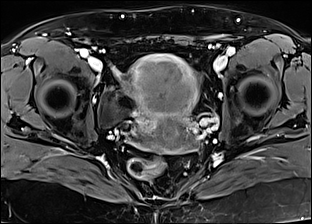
Picture 1: Axial slice of a post-contrast fat-suppressed T1-weighted MRI.
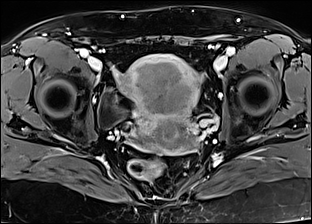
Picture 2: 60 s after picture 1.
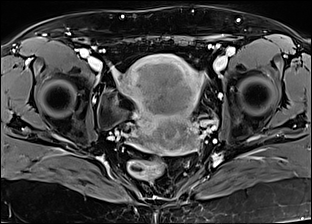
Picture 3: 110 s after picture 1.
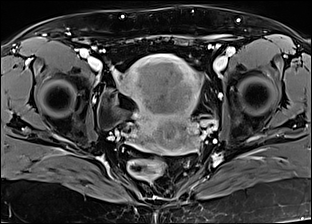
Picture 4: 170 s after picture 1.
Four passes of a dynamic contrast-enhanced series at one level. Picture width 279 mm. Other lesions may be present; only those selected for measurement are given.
- Uterus (wall and tumor together): 6.9 cm in long axis
The tumor in the uterus proved to be endometrial carcinoma, endometrioid type.